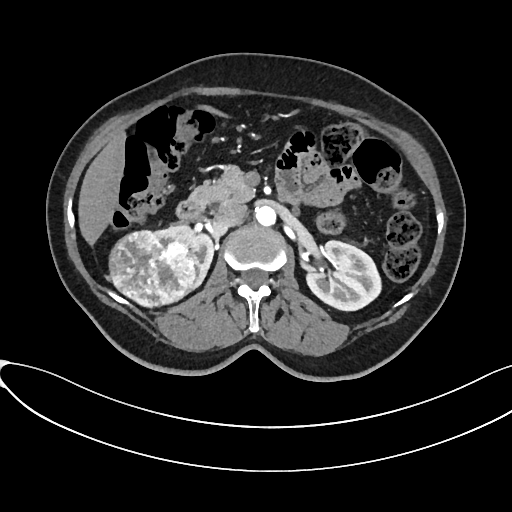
Picture 1: Arterial-phase CT, axial slice, soft-tissue window (W 400, L 40).
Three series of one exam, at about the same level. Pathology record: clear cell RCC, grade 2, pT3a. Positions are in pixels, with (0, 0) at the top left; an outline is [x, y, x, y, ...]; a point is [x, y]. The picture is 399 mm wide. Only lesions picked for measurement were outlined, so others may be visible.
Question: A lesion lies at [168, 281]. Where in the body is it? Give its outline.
Answer: Mass in the right kidney, 68 mm in long axis, averaging 120 HU; outline [147, 230, 155, 235, 166, 254, 190, 253, 196, 260, 196, 267, 186, 294, 164, 305, 147, 306, 120, 292, 114, 284, 110, 270, 110, 255, 115, 243, 133, 232].
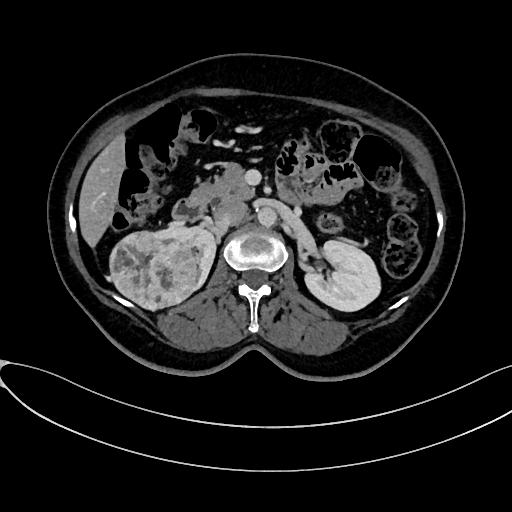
Picture 2: Contrast-enhanced CT (venous phase), axial slice, soft-tissue window (W 450, L 110).
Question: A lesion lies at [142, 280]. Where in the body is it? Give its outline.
Answer: Mass in the right kidney, 71 mm in long axis, averaging 140 HU; outline [141, 231, 181, 238, 188, 245, 195, 262, 192, 292, 178, 302, 156, 309, 148, 309, 124, 296, 115, 286, 110, 271, 110, 256, 115, 245, 129, 234].
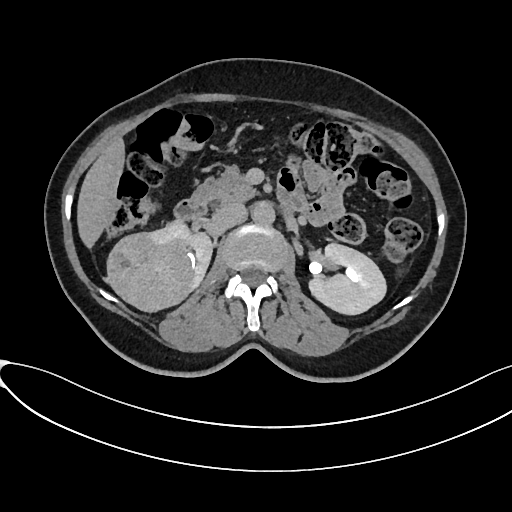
Picture 3: Axial slice of a delayed-phase CT, soft-tissue window (W 400, L 50).
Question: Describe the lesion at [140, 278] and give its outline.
Answer: Mass in the right kidney, 70 mm in long axis, averaging 95 HU; outline [132, 234, 146, 235, 158, 244, 168, 241, 182, 242, 193, 271, 192, 285, 188, 294, 178, 302, 153, 310, 142, 309, 127, 301, 113, 288, 108, 273, 107, 261, 114, 245].
The mass in the right kidney measures 120 HU on picture 1 (arterial phase), 140 HU on picture 2 (venous phase) and 95 HU on picture 3 (delayed phase).